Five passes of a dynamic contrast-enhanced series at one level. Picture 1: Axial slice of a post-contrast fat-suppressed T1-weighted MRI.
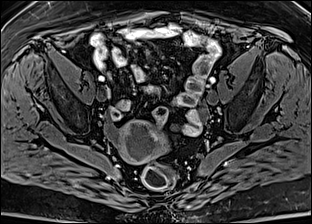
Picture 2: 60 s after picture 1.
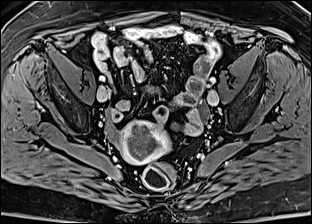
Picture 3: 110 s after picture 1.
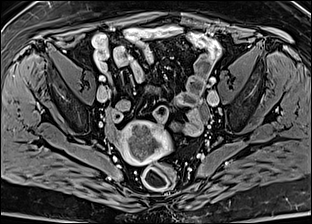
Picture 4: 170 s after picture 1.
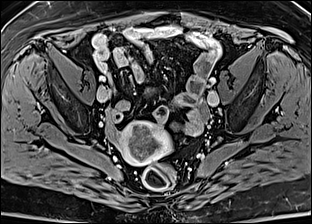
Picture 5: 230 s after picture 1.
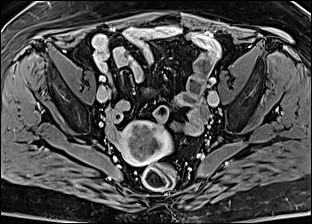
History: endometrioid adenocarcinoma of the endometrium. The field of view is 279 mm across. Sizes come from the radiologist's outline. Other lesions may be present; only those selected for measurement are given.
- Uterus (wall and tumor together): 4.8 cm in long axis
Compared with picture 1, the uterus (wall and tumor together) has a signal of 1.5× on picture 2, 1.6× on picture 3, 1.6× on picture 4 and 1.6× on picture 5.